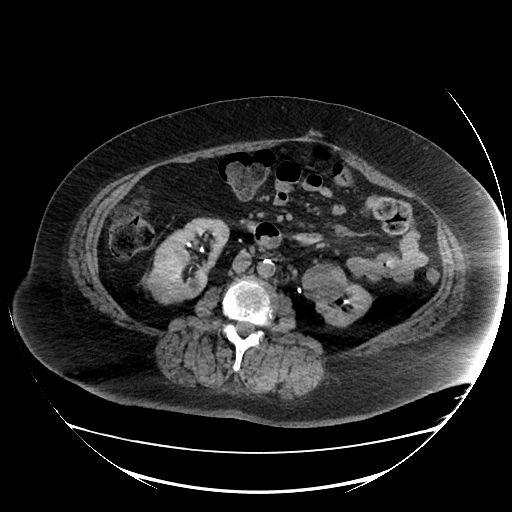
Contrast-enhanced CT, axial slice, soft-tissue window (W 350, L 50).
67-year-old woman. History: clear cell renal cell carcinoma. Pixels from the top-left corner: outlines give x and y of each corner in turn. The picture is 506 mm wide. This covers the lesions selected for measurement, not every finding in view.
The edge of the mass in the right kidney is seen (30 × 17 mm); <outline>147 277 164 283 166 288 165 298 161 299 153 298 148 290 141 285 142 278</outline>. The picture shows a mass in the left kidney, 46 mm in long axis; <outline>326 263 336 265 343 270 346 277 346 286 341 296 334 300 323 302 310 299 304 295 302 277 313 265</outline>.